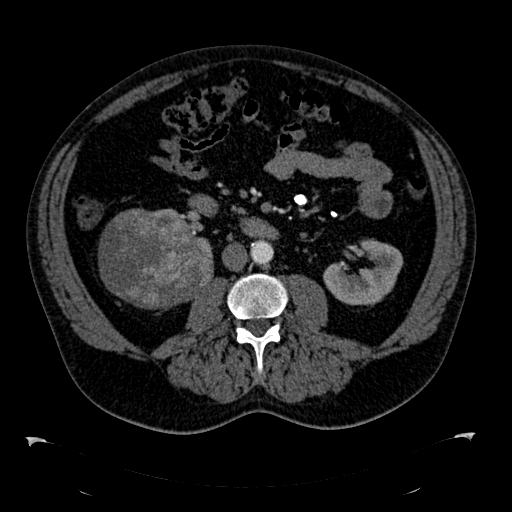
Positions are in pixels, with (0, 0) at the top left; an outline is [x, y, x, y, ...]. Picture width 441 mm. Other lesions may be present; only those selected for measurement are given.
- Right renal mass: 103 × 79 mm, mean 50 HU; outline [132, 209, 145, 210, 173, 221, 209, 254, 212, 264, 209, 280, 191, 297, 164, 306, 144, 306, 121, 297, 104, 283, 97, 263, 100, 234, 106, 223, 120, 212]
Tissue diagnosis of the right renal mass: renal cell carcinoma of the clear cell type.
Contrast-enhanced CT, axial slice, soft-tissue window (W 450, L 110), mean of 3 thin slices.